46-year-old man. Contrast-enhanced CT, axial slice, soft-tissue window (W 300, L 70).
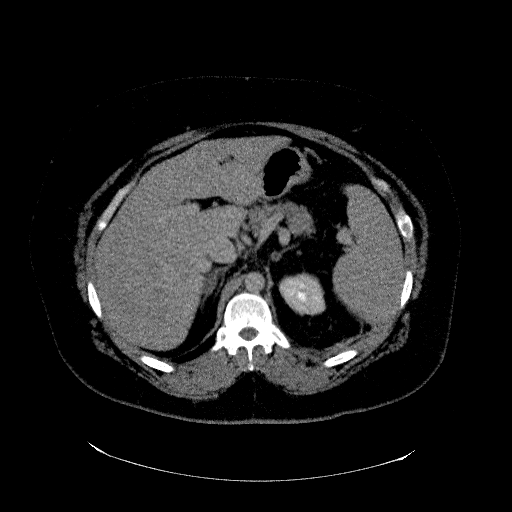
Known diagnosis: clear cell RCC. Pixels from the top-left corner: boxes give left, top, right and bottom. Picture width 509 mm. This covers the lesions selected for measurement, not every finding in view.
[{"finding": "right adrenal lesion", "details": "18 × 13 mm, averaging 20 HU", "box": "<box>202 277 215 293</box>"}]